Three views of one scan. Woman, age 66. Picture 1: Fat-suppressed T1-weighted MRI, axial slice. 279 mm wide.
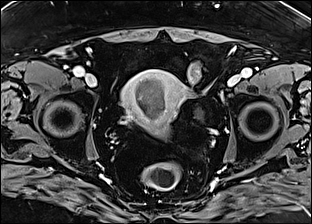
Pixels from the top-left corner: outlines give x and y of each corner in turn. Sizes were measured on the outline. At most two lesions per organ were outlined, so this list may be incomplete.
FINDINGS: The uterus (wall and tumor together) is seen (6.5 × 5.8 cm); <outline>149 69 173 74 185 89 177 115 169 123 169 134 165 139 154 136 138 126 123 106 120 97 130 78</outline>.
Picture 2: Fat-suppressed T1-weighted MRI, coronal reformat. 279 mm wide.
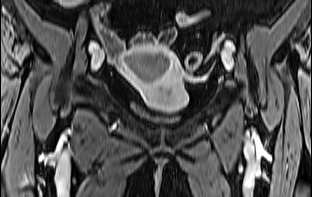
FINDINGS: The picture shows the uterus (wall and tumor together), 7.5 cm in long axis; <outline>165 43 176 53 185 72 183 84 188 95 187 104 179 111 168 115 150 109 137 90 118 72 117 59 132 45</outline>.
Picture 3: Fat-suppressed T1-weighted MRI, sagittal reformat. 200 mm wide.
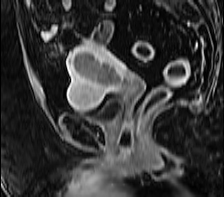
FINDINGS: The uterus (wall and tumor together) is seen (6.8 × 5.7 cm); <outline>81 43 102 43 127 68 137 74 138 79 134 84 119 91 106 94 101 102 91 111 76 113 66 95 71 81 66 63 69 51</outline>.
Over the whole scan the uterus (wall and tumor together) measures 6.5 × 5.8 × 6.6 cm (long axis, short axis, height), about 96 mL.
IMPRESSION: The tumor in the uterus proved to be endometrioid adenocarcinoma of the endometrium.